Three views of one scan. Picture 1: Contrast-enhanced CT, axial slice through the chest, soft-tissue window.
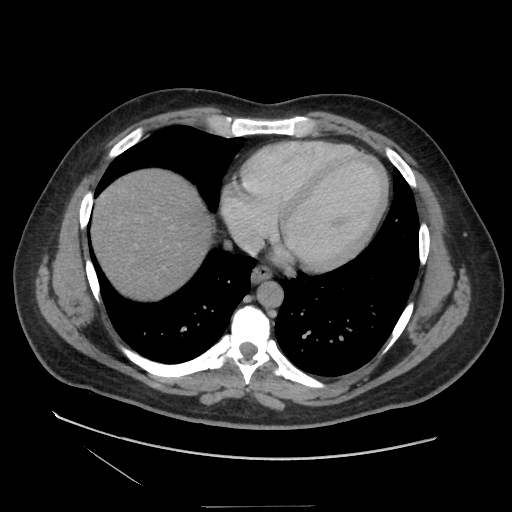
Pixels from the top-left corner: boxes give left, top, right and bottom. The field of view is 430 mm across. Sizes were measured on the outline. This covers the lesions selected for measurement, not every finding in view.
The picture shows a mediastinal lymph node, 0.8 cm in short axis; <box>223 239 232 250</box>.
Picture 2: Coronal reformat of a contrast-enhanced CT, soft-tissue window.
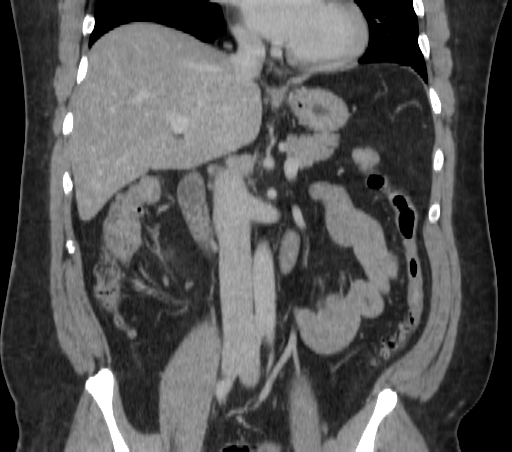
A mediastinal lymph node is seen (1.0 × 0.7 cm); <box>223 42 232 50</box>.
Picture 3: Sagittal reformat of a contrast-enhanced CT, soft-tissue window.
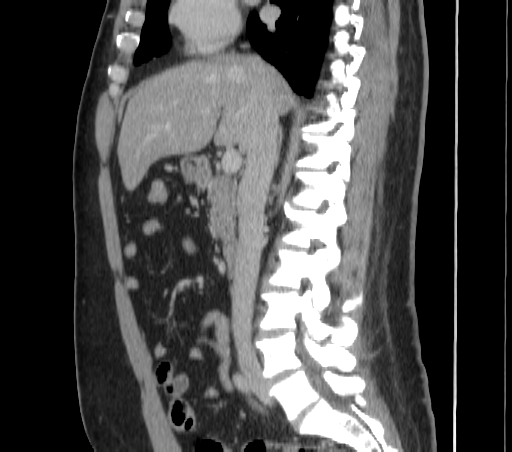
A mediastinal lymph node is seen (1.0 × 0.8 cm); <box>239 42 250 50</box>.
In three dimensions the mediastinal lymph node is 1.1 × 0.8 × 0.8 cm (long axis, short axis, height), with a volume near 0.4 mL.